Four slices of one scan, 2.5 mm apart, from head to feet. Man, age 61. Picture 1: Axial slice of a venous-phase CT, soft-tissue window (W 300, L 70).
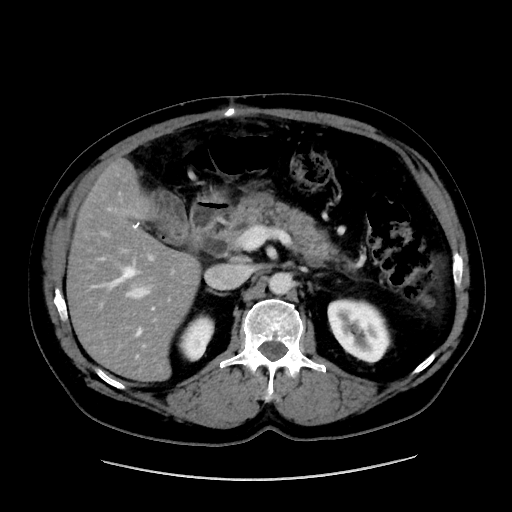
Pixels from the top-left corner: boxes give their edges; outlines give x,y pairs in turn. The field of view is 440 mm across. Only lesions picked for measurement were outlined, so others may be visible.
- Lesion in the pancreas: 2.4 × 1.4 cm, averaging 15 HU; outline (203,236,209,236,217,240,225,241,226,244,226,249,225,254,215,254,212,252,205,249,203,247,202,242)
- Peripancreatic lymph node: 0.7 cm in short axis, averaging 95 HU; outline (245,255,251,257,251,261,250,262,234,262,228,261,226,259,231,256)
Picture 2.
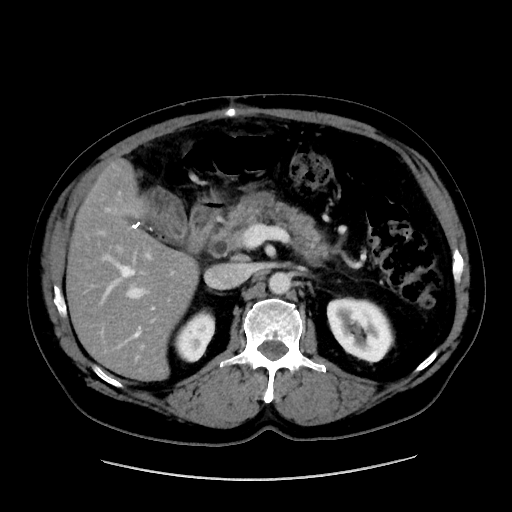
- Lesion in the pancreas: 1.4 × 1.1 cm, averaging 10 HU; outline (221,239,226,241,227,245,225,253,217,254,215,252,213,246,216,241)
- Peripancreatic lymph node: 2.0 × 0.7 cm, about 95 HU; outline (235,254,244,254,248,255,251,259,250,261,232,260,229,258)
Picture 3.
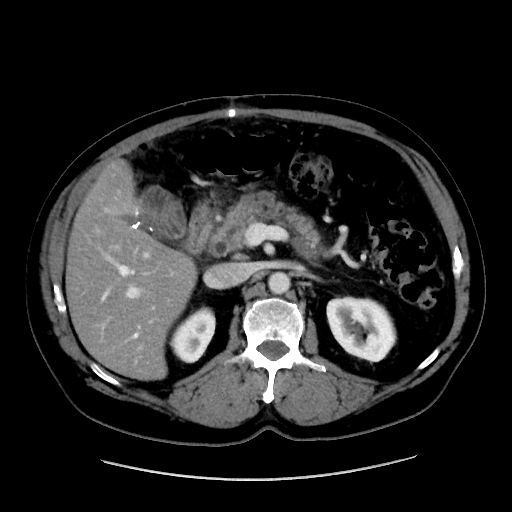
- Outer part of the lesion in the pancreas: 1.2 cm in long axis; outline (221,241,226,244,226,249,224,253,218,254,215,250,216,242)
- Peripancreatic lymph node: 0.7 cm in short axis, averaging 75 HU; outline (240,252,247,254,250,257,248,260,231,257)
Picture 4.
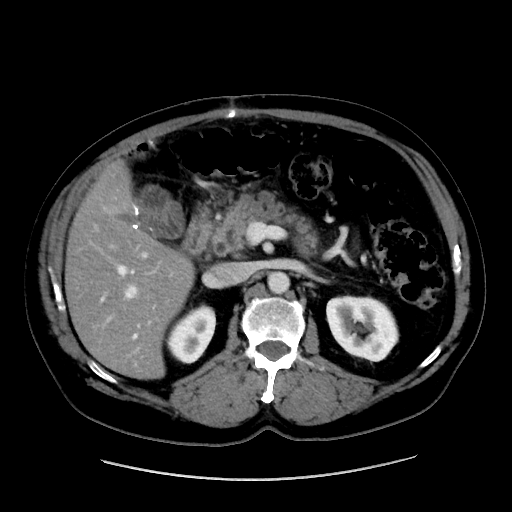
- Edge of the lesion in the pancreas: 1.1 × 1.0 cm; box (left=215, top=243, right=226, bottom=253)